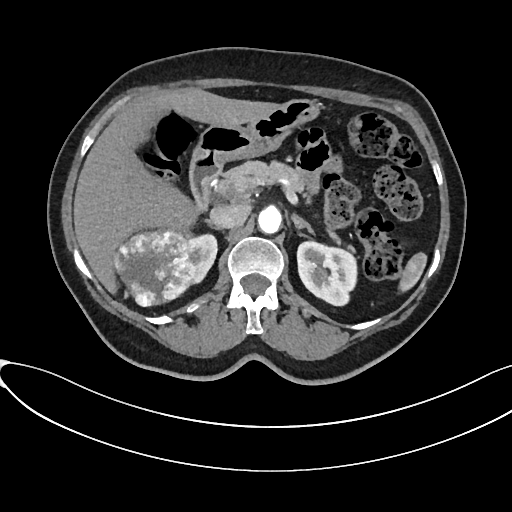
TECHNIQUE: Contrast-enhanced CT (arterial phase), axial slice, soft-tissue window (W 400, L 40).
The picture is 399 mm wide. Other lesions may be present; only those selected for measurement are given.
FINDINGS: Right renal mass: 64 × 60 mm.
IMPRESSION: Tissue diagnosis of the right renal mass: clear cell renal cell carcinoma.